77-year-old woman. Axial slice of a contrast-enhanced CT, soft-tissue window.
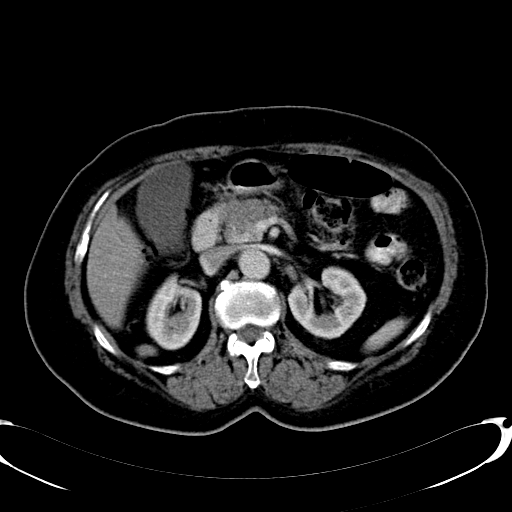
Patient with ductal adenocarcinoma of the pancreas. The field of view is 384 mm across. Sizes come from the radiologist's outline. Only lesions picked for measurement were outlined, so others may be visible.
- Tumor in the head of the pancreas: 33 × 23 mm